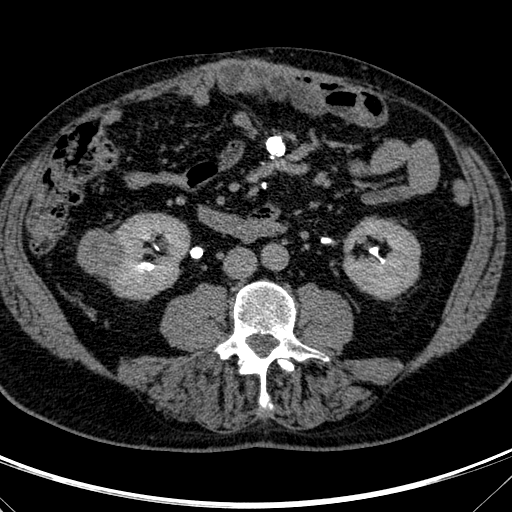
Axial slice of a delayed-phase CT, soft-tissue window (W 360, L 60).
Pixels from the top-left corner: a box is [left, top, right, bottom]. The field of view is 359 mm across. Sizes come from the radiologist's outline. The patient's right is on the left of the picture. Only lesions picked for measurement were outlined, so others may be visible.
- Right renal mass: 36 × 32 mm, about 45 HU; box [77, 229, 125, 277]
The right renal mass proved to be renal cell carcinoma of the clear cell type.